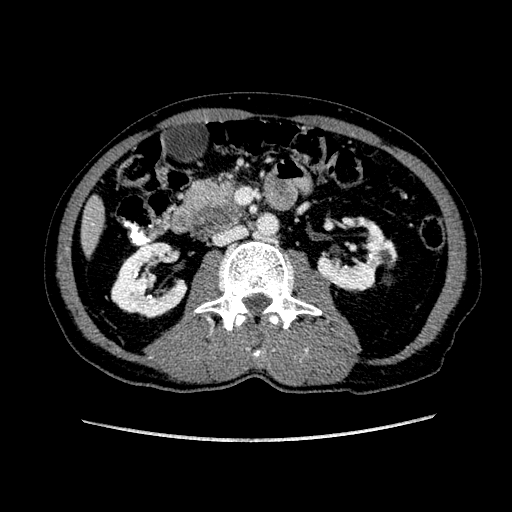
Picture 1: Venous-phase CT, axial slice, soft-tissue window (W 300, L 70).
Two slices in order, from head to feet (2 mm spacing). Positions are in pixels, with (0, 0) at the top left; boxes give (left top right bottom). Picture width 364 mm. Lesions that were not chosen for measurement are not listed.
Selected for measurement: Mass in the pancreas: 40 × 20 mm; box (193 203 243 238).
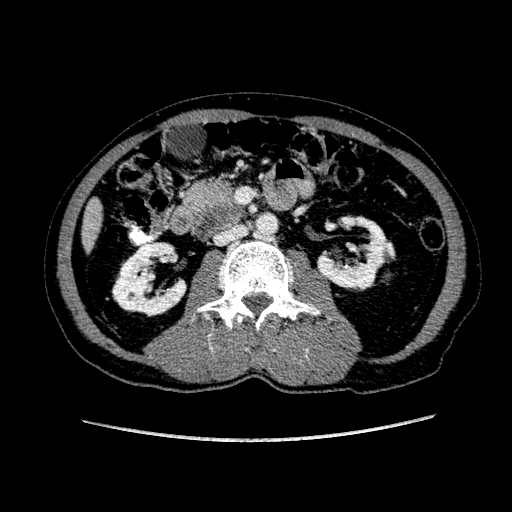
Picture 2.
Mass in the pancreas: 38 × 19 mm; box (197 203 244 238).